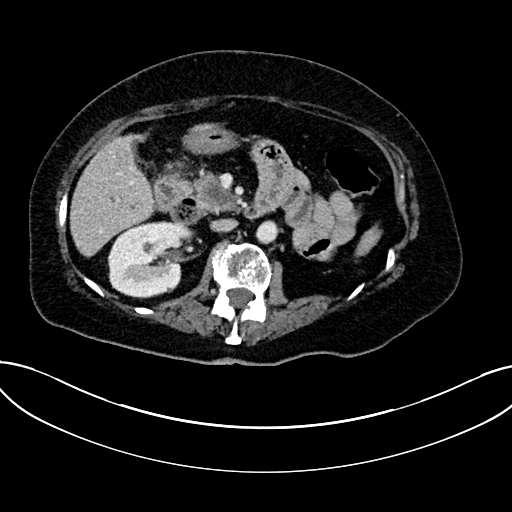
Picture 1: Contrast-enhanced CT, axial slice, soft-tissue window.
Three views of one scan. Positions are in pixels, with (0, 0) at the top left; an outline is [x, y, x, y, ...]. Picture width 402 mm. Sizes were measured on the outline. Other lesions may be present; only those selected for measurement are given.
FINDINGS: The picture shows a pancreatic mass, 2.5 × 2.3 cm; outline [209, 176, 219, 178, 221, 188, 227, 190, 229, 194, 224, 204, 214, 207, 203, 202, 200, 198, 201, 186, 203, 181].
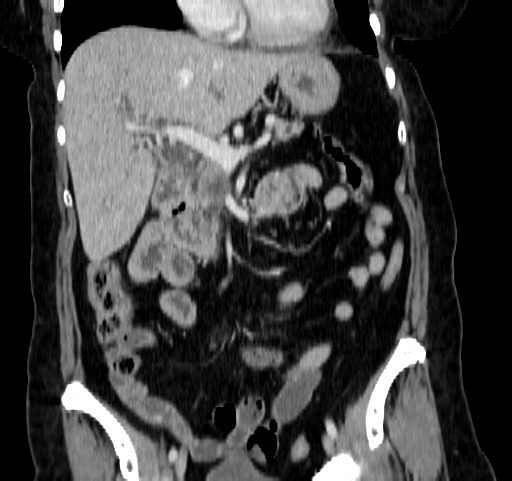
Picture 2: Coronal reformat of a contrast-enhanced CT, soft-tissue window (W 350, L 50).
FINDINGS: The picture shows a pancreatic mass, 2.6 × 2.4 cm; outline [205, 172, 216, 172, 221, 176, 226, 176, 229, 189, 228, 197, 224, 198, 207, 198, 203, 197, 200, 190, 200, 184].
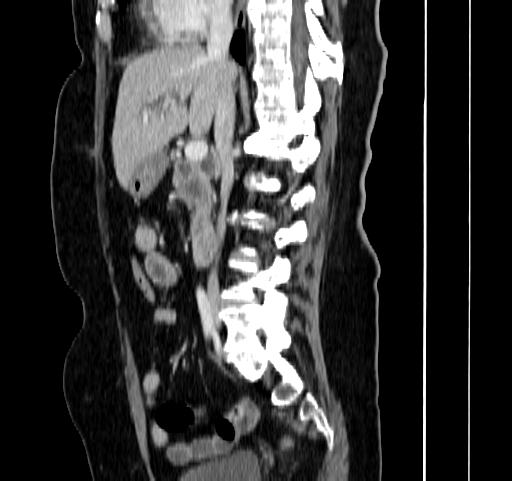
Picture 3: Sagittal reformat of a contrast-enhanced CT, soft-tissue window (W 350, L 50).
FINDINGS: Pancreatic mass: 3.0 cm in long axis; outline [175, 172, 195, 172, 202, 176, 207, 188, 205, 196, 201, 198, 181, 197, 177, 189].
Whole pancreatic mass: 2.5 × 2.3 × 2.1 cm (long axis, short axis, height); volume about 7.2 mL.